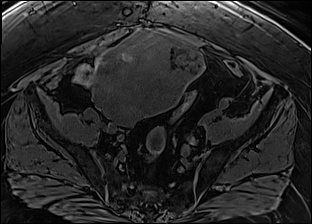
Picture 1: Axial slice of a post-contrast fat-suppressed T1-weighted MRI.
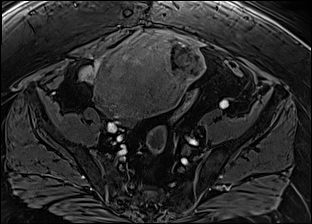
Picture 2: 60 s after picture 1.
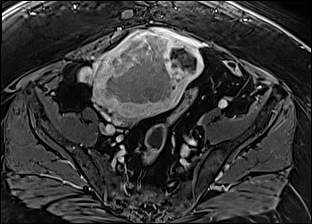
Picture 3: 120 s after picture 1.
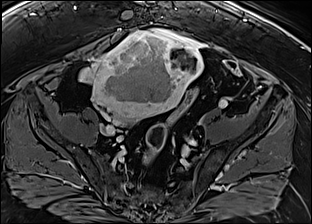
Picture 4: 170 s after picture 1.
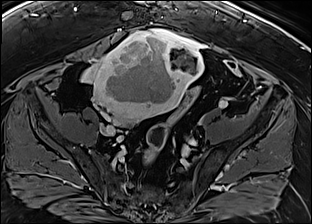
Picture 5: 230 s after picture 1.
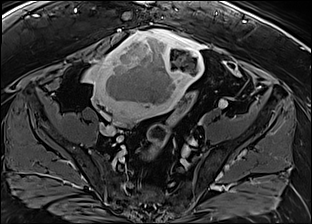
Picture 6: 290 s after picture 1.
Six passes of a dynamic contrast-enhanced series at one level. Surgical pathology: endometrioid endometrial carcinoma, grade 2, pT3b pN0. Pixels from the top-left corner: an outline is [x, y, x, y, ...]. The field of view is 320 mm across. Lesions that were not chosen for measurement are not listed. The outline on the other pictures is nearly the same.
- Uterus (wall and tumor together): 123 × 89 mm; outline [136, 31, 163, 33, 197, 49, 201, 55, 204, 70, 187, 86, 172, 109, 127, 128, 111, 123, 93, 106, 91, 98, 94, 83, 103, 58]
Signal of the uterus (wall and tumor together), relative to picture 1: 1.3× on picture 2, 2.2× on picture 3, 2.3× on picture 4, 2.3× on picture 5 and 2.3× on picture 6.